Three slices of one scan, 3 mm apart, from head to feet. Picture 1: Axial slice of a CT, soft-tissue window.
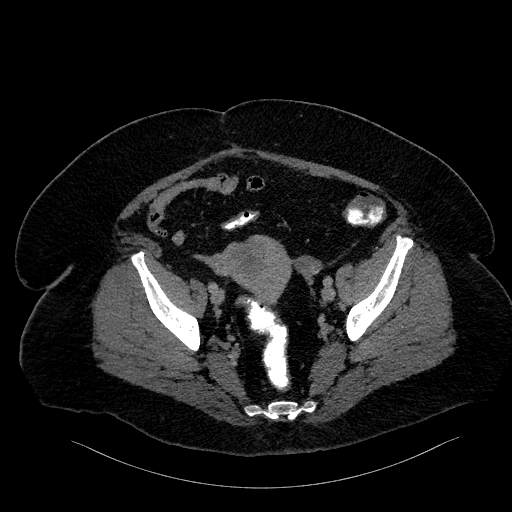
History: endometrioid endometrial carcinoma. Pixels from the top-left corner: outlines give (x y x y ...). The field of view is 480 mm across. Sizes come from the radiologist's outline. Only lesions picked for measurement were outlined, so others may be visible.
FINDINGS: The tumor-bearing uterus is seen (67 × 60 mm); outline (261 235 278 241 290 257 289 278 279 297 272 304 263 304 235 281 227 271 227 257 230 250 251 236).
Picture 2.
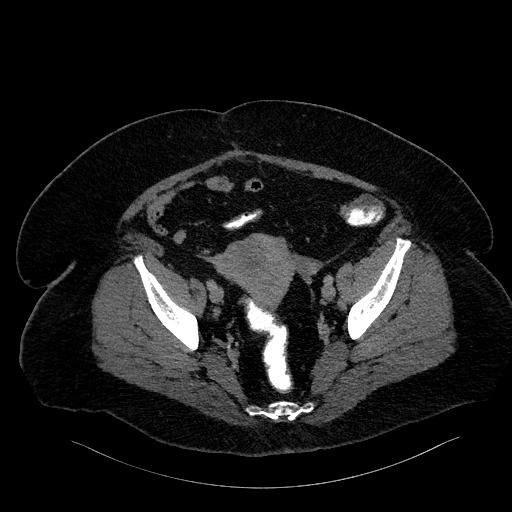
FINDINGS: The picture shows the tumor-bearing uterus, 75 × 64 mm; outline (261 233 270 237 282 237 294 255 294 272 291 282 274 310 267 310 234 283 219 265 220 258 230 243 251 234).
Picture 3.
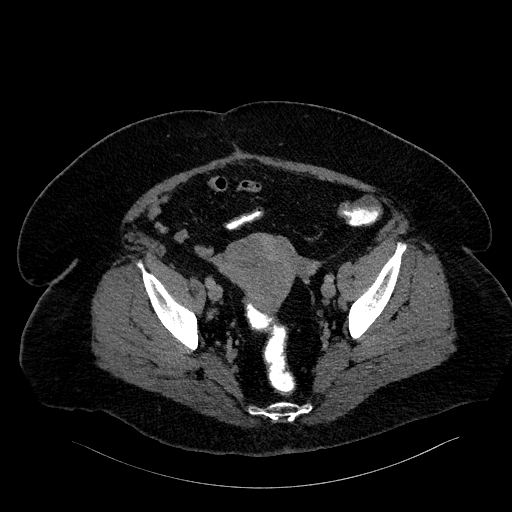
FINDINGS: The tumor-bearing uterus is seen (80 × 72 mm); outline (253 233 284 237 295 249 298 258 291 285 273 315 258 308 227 277 219 264 219 256 227 244).